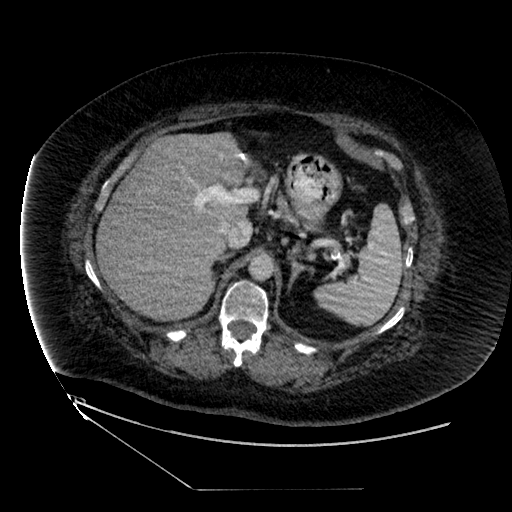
Picture 1: Axial slice of a contrast-enhanced CT, soft-tissue window (W 400, L 90).
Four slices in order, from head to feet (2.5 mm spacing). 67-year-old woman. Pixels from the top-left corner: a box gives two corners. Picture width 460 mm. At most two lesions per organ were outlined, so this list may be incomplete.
Lesion in the right adrenal gland (no. 1): 20 mm in long axis, mean −30 HU; box x1=210 y1=258 x2=225 y2=278.
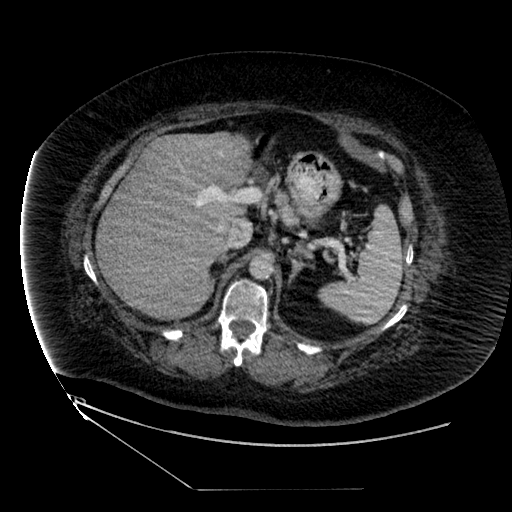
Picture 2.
A lesion in the right adrenal gland (no. 1) is seen (19 × 15 mm, about −45 HU); box x1=209 y1=259 x2=225 y2=278.
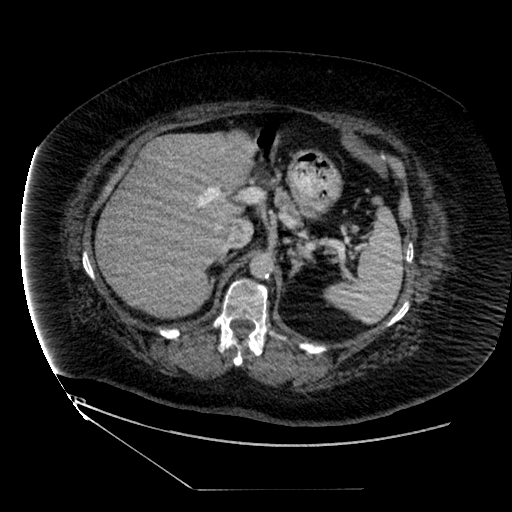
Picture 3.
The picture shows a lesion in the right adrenal gland (no. 1), 19 × 14 mm, mean −50 HU; box x1=208 y1=259 x2=224 y2=279.
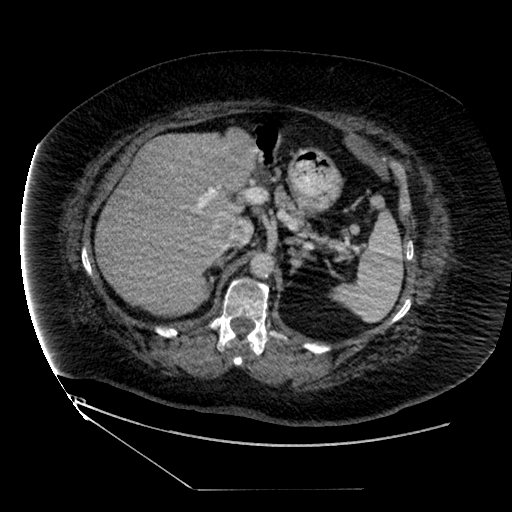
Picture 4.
Lesion in the right adrenal gland (no. 2): 9 mm in long axis; box x1=207 y1=282 x2=213 y2=291. A lesion in the right adrenal gland (no. 1) is seen (16 × 13 mm, averaging −40 HU); box x1=208 y1=262 x2=222 y2=278.